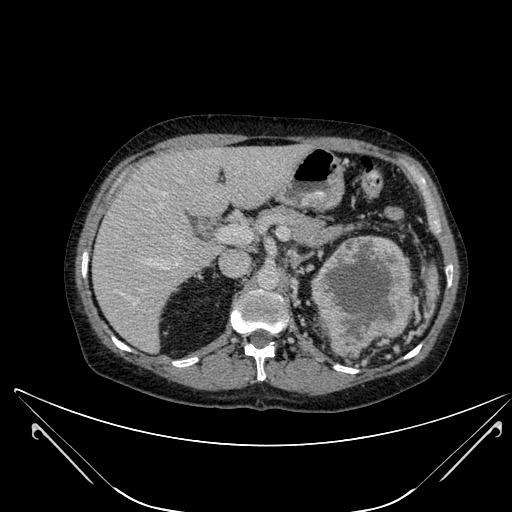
Axial slice of a contrast-enhanced CT (venous phase), soft-tissue window.
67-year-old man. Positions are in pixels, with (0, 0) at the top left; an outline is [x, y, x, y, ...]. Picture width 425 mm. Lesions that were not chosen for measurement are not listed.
A left renal mass is seen (104 × 86 mm); outline [358, 237, 383, 238, 393, 242, 407, 261, 413, 303, 411, 311, 399, 334, 378, 336, 356, 357, 344, 357, 332, 348, 312, 295, 312, 281, 343, 241].
Tissue diagnosis of the left renal mass: renal cell carcinoma of the clear cell type.